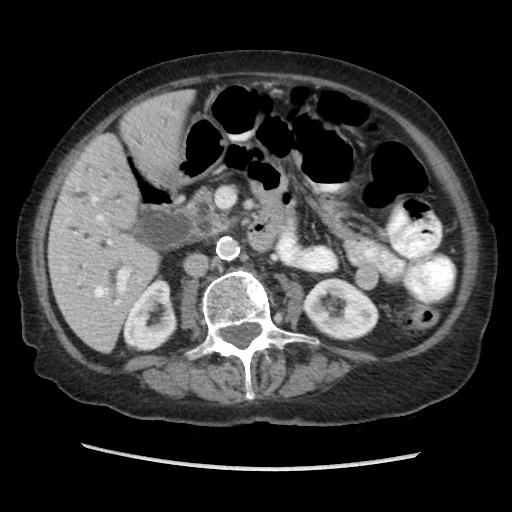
Picture 1: Contrast-enhanced CT, axial slice, soft-tissue window (W 400, L 50).
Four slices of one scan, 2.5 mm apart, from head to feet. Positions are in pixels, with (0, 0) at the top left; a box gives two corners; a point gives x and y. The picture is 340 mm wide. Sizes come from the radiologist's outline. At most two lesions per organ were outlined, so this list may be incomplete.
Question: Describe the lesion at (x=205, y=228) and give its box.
Answer: Mass in the head of the pancreas, 13 × 11 mm, mean 15 HU; box x1=197 y1=218 x2=213 y2=236.
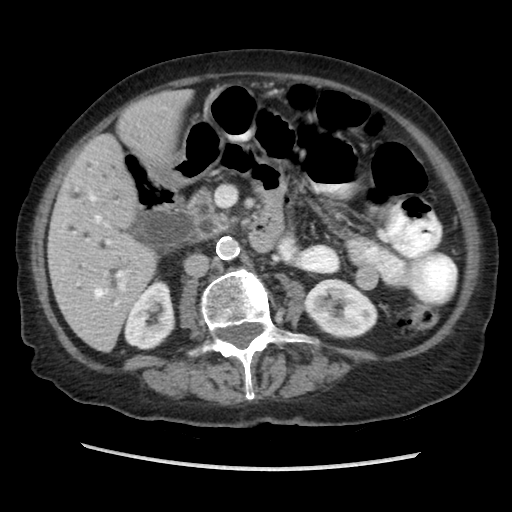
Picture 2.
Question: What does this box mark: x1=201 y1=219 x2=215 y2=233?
Answer: Mass in the head of the pancreas, 11 × 10 mm, mean 10 HU.
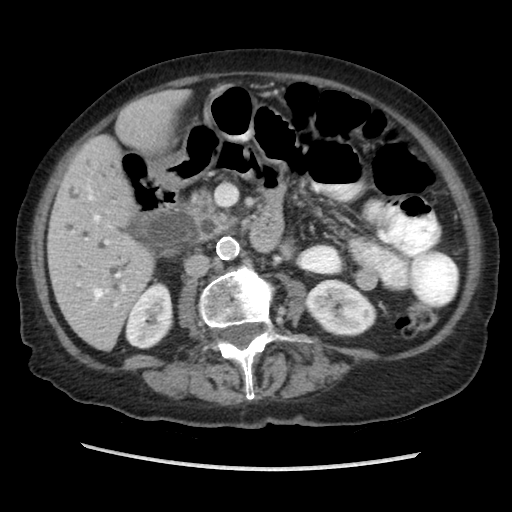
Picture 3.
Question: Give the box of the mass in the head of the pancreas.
Answer: Box x1=201 y1=218 x2=218 y2=234, 13 × 11 mm, averaging 10 HU.
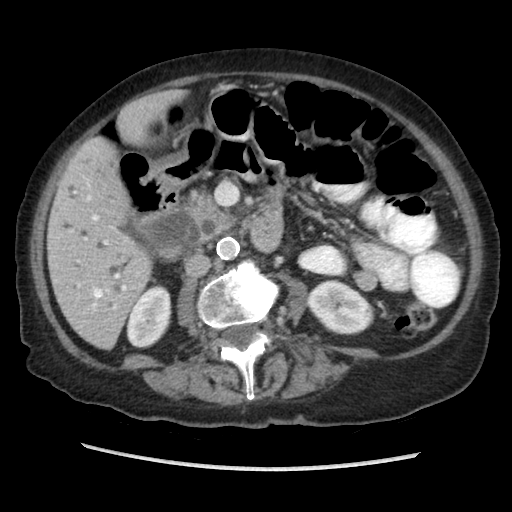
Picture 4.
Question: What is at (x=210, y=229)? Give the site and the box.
Answer: Mass in the head of the pancreas, 11 mm in long axis, averaging 15 HU; box x1=201 y1=219 x2=214 y2=233.
Tissue diagnosis of the mass in the head of the pancreas: ductal adenocarcinoma of the pancreas.